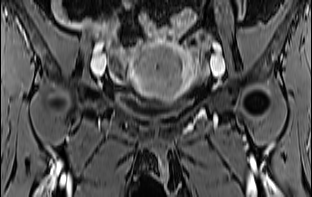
Coronal reformat of a post-contrast fat-suppressed T1-weighted MRI.
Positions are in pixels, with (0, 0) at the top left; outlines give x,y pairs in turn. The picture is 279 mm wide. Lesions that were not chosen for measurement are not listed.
- Tumor-bearing uterus: 6.3 cm in long axis; outline (153,40,175,40,195,61,196,79,174,102,163,102,140,95,128,79,128,65,135,55,132,52)
The tumor in the uterus proved to be endometrioid endometrial carcinoma.